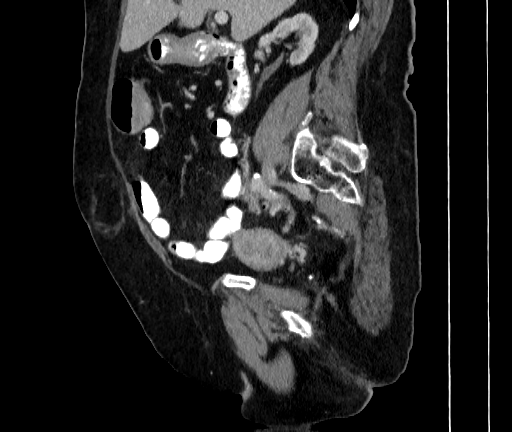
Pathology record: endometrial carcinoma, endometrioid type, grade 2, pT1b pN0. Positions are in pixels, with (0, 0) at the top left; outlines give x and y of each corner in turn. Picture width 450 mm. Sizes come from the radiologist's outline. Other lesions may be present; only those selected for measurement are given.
The picture shows the tumor-bearing uterus, 5.6 cm in long axis; <outline>265 227 289 245 296 246 292 248 292 253 286 254 279 263 279 267 261 272 242 262 235 255 233 244 236 232 241 229</outline>.
Sagittal reformat of a contrast-enhanced CT (venous phase), soft-tissue window.